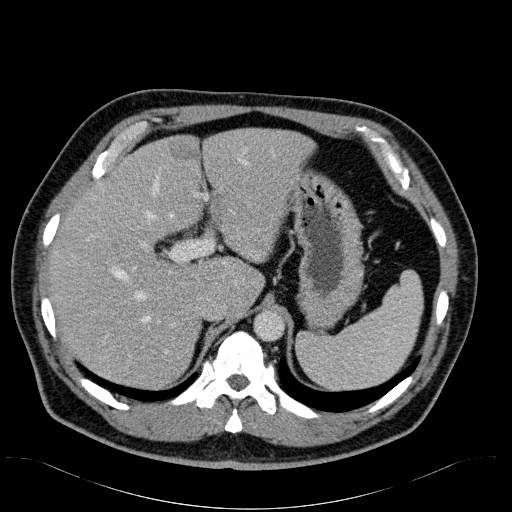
Picture 1: Contrast-enhanced CT, axial slice, soft-tissue window.
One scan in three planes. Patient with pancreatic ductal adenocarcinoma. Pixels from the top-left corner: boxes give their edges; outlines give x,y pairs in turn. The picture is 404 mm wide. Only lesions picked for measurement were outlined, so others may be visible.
Measured lesions:
- Lesion in the liver (no. 1): 0.7 × 0.7 cm; box (left=111, top=239, right=119, bottom=247)
- Lesion in the liver (no. 2): 2.7 × 2.0 cm; outline (176,139,189,139,198,145,199,156,194,161,178,162,173,160,169,154,168,144)
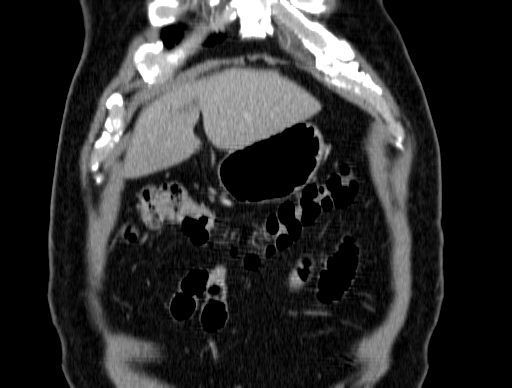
Picture 2: Contrast-enhanced CT, coronal reformat, soft-tissue window.
- Lesion in the liver (no. 2): 3.0 × 1.5 cm; outline (193,95,201,95,200,98,203,101,203,107,199,113,194,113,192,115,171,115,168,113,168,110,174,105,179,105)
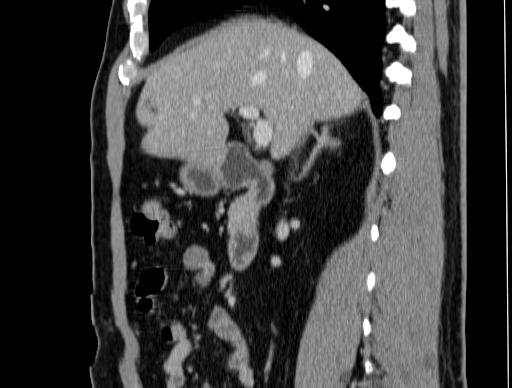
Picture 3: Contrast-enhanced CT, sagittal reformat, soft-tissue window (W 350, L 50).
- Lesion in the liver (no. 2): 2.0 cm in long axis; outline (144,95,147,95,157,101,161,113,146,115,141,113,138,105)
Whole lesion in the liver (no. 2): 2.7 × 2.0 cm across and 1.6 cm from top to bottom; volume about 4.0 mL.